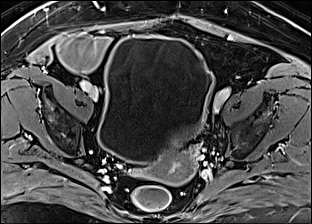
TECHNIQUE: Post-contrast fat-suppressed T1-weighted MRI, axial slice.
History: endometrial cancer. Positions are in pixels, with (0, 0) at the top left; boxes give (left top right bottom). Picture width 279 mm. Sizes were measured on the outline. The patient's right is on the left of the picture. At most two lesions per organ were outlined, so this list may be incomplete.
FINDINGS: The outer part of the uterus is seen (1.4 × 1.2 cm); box (170 133 184 147).